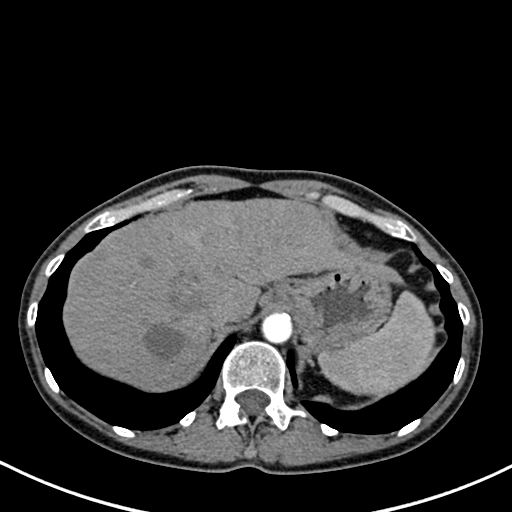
Picture 1: Axial slice of a contrast-enhanced CT, soft-tissue window (W 350, L 50).
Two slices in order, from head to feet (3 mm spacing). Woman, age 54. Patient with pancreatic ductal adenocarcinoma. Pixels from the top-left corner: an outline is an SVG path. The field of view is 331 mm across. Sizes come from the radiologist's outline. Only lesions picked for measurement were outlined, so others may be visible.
A hepatic mass (no. 1) is seen (3.5 × 3.0 cm, averaging 25 HU); outline M156 319H169L181 324L190 339V347L185 357L171 364H161L150 360L143 354L138 339L139 331L145 323Z. The outer part of the hepatic mass (no. 2) is seen (1.9 cm in long axis); outline M188 287L199 292L201 296V302L198 309L192 312H182L177 310L174 308L173 303V295L176 291Z.
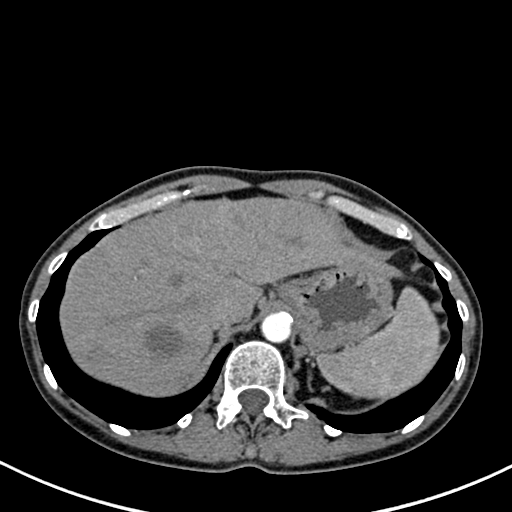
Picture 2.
Hepatic mass (no. 1): 3.2 × 2.8 cm, averaging 30 HU; outline M155 321H171L180 325L186 337V348L183 356L173 362L159 363L147 359L139 344V333L145 324Z.